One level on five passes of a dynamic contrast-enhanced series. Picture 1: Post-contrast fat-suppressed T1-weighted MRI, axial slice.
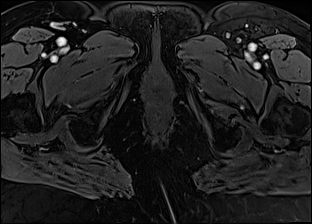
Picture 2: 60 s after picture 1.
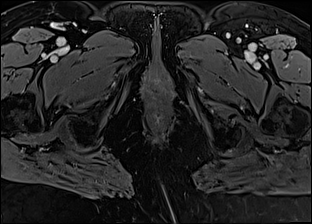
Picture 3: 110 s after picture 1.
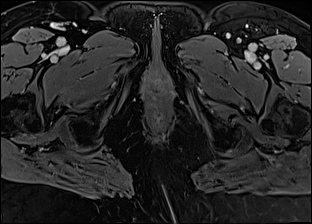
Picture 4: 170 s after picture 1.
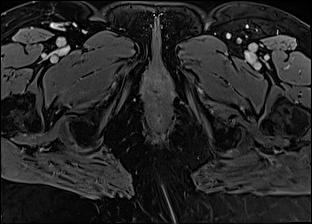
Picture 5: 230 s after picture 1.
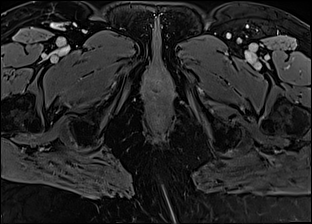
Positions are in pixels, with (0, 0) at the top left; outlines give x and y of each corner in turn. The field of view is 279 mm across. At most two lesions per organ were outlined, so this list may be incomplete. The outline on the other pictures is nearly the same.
- Right inguinal lymph node: 15 × 6 mm; <outline>54 22 63 27 65 30 60 30 50 26 50 23</outline>
Compared with picture 1, the right inguinal lymph node has a signal of 1.2× on picture 2, 1.3× on picture 3, 1.3× on picture 4 and 1.2× on picture 5.